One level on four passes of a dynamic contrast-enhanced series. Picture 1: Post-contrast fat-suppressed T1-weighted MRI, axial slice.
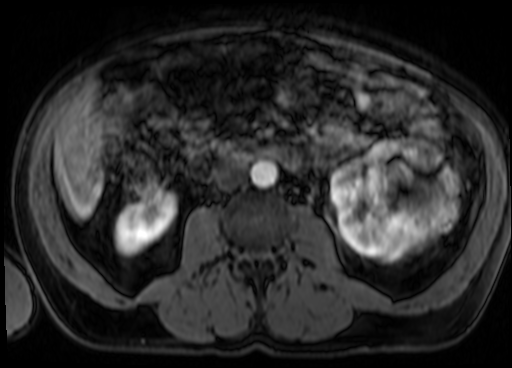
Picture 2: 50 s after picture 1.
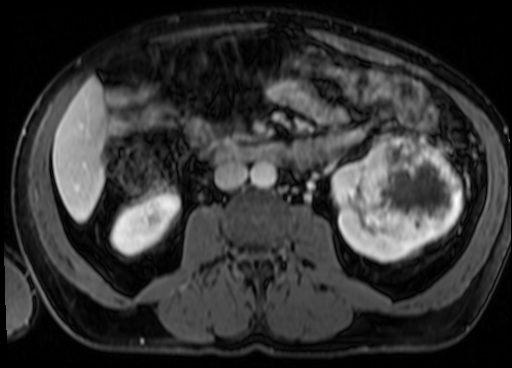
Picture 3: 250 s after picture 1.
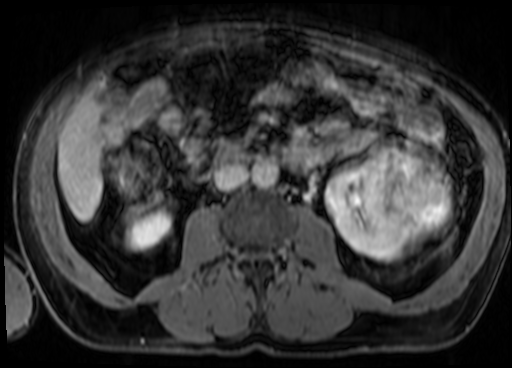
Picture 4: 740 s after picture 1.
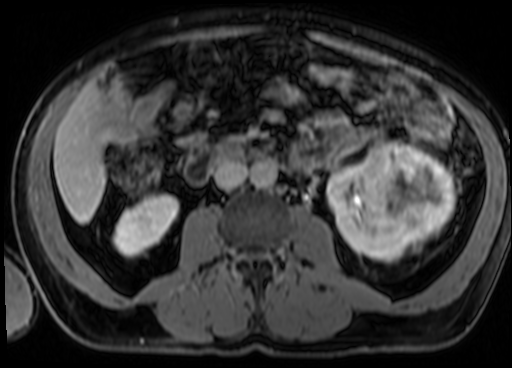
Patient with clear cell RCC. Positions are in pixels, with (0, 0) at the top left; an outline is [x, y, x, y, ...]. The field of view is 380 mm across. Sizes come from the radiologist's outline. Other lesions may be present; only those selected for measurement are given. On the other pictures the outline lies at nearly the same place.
FINDINGS: The picture shows a left renal mass, 78 × 72 mm; outline [392, 141, 425, 155, 451, 174, 452, 202, 446, 221, 441, 227, 414, 234, 385, 236, 377, 234, 366, 225, 362, 217, 362, 163, 379, 142].